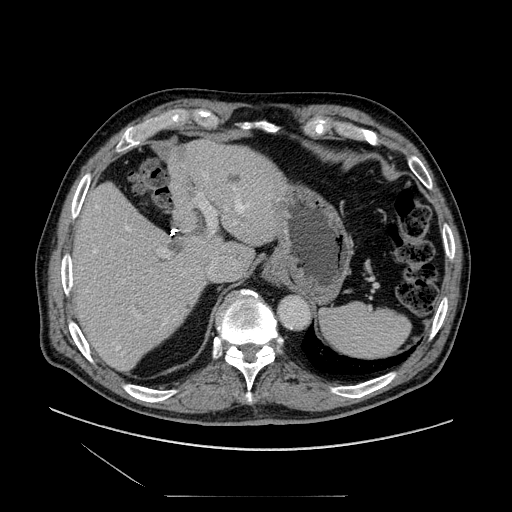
TECHNIQUE: Axial slice of a venous-phase CT, soft-tissue window (W 350, L 50).
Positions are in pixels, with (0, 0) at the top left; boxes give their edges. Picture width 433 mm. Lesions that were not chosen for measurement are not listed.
FINDINGS: A hepatic lesion is seen (1.2 cm in long axis, mean 40 HU); box (left=227, top=173, right=240, bottom=183).